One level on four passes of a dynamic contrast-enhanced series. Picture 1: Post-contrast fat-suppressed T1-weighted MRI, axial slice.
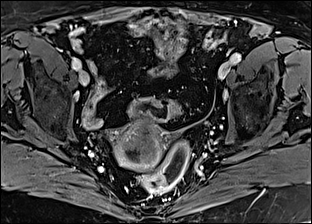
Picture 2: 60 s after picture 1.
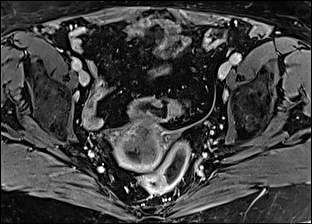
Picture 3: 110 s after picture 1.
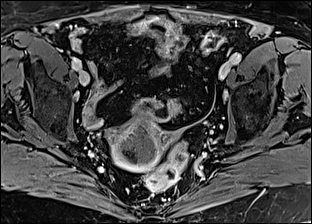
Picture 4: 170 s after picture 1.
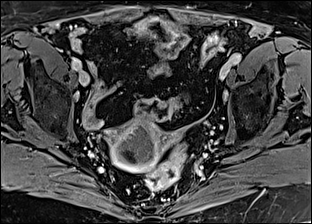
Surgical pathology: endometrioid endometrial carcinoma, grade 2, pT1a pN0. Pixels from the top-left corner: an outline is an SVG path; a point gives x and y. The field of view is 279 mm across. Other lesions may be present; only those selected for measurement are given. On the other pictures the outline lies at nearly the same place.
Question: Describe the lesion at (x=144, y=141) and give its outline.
Answer: Uterine tumor, 37 × 34 mm; outline M141 125L148 131L153 142V157L150 162L144 164L131 165L121 161L117 156L116 151L119 143Z.